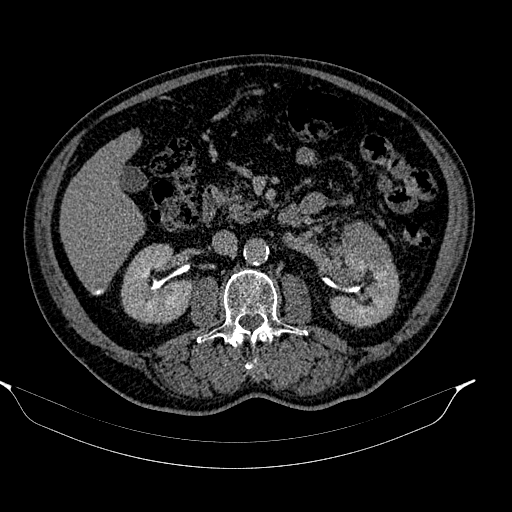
TECHNIQUE: Contrast-enhanced CT, axial slice, soft-tissue window (W 400, L 90).
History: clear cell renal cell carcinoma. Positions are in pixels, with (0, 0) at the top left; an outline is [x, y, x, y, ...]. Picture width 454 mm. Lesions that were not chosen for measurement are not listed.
FINDINGS: The picture shows a left renal mass, 59 × 45 mm, mean 65 HU; outline [362, 221, 387, 242, 389, 254, 383, 261, 367, 268, 357, 282, 342, 284, 332, 274, 330, 257, 341, 241, 343, 229, 351, 222].